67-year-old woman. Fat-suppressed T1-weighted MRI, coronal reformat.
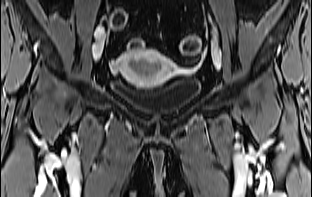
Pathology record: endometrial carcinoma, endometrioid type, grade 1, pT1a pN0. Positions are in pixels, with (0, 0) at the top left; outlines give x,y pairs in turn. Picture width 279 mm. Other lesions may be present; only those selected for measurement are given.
Tumor-bearing uterus: 5.3 × 3.8 cm; outline (132,47,155,49,174,63,169,69,171,75,168,80,148,89,132,84,123,77,115,65,119,56).